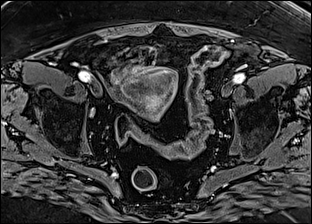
Picture 1: Fat-suppressed T1-weighted MRI, axial slice.
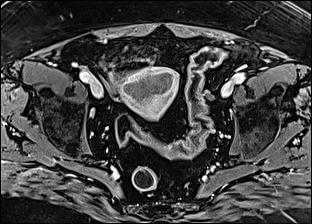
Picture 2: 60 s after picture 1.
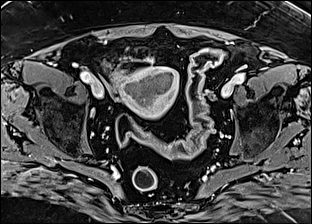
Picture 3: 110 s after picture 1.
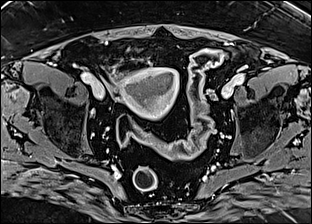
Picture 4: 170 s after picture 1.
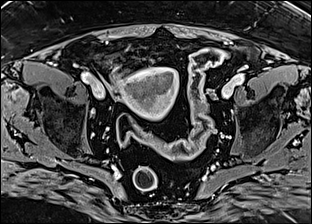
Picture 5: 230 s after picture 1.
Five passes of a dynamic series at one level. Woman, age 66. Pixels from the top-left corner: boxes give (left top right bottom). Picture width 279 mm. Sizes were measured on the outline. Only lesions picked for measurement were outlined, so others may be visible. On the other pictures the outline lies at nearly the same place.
FINDINGS: The picture shows the tumor-bearing uterus, 55 × 47 mm; box (120 67 179 120).
Compared with picture 1, the tumor-bearing uterus has a signal of 1.4× on picture 2, 1.3× on picture 3, 1.4× on picture 4 and 1.4× on picture 5.
IMPRESSION: The tumor in the uterus proved to be endometrioid adenocarcinoma of the endometrium.